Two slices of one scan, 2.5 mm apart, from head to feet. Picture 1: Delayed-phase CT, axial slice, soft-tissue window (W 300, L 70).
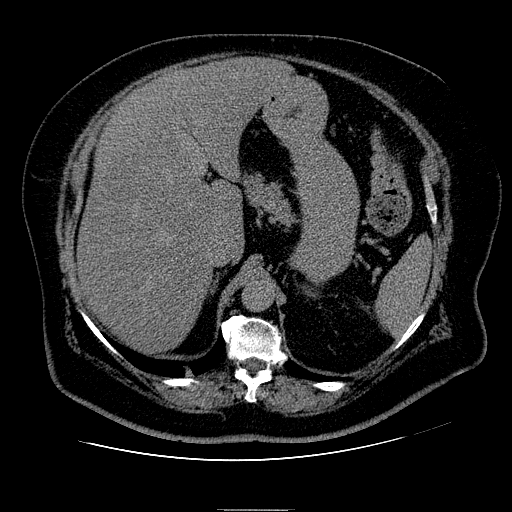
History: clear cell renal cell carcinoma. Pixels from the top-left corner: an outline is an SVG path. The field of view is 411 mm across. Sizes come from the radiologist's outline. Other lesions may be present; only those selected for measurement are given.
- Edge of the mass in the left adrenal gland: 25 × 11 mm; outline M300 280L308 281L325 294V298L316 299L301 294L297 286Z
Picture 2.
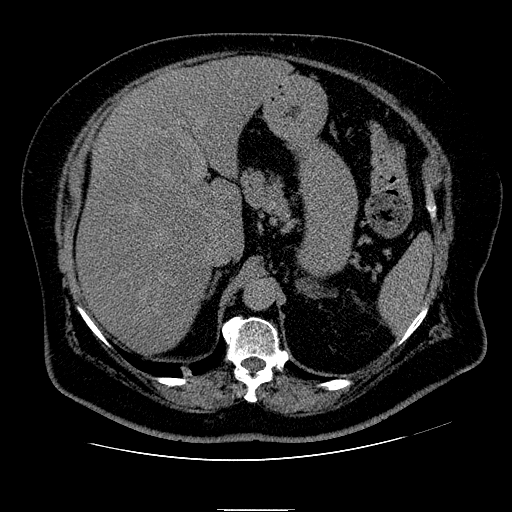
- Mass in the left adrenal gland: 37 × 14 mm, about 5 HU; outline M301 276L311 278L327 288H335L337 296L312 298L295 288V280Z